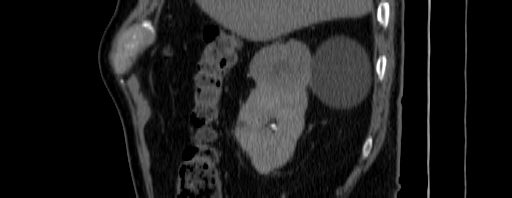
Sagittal reformat of a contrast-enhanced CT (delayed phase), soft-tissue window (W 450, L 110).
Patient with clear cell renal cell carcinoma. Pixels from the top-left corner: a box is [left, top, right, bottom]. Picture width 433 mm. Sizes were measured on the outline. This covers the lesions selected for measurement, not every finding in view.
- Right renal mass: 53 × 45 mm; box [250, 38, 309, 94]